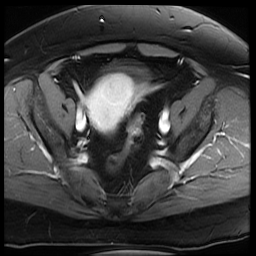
Picture 1: Axial slice of a post-contrast fat-suppressed T1-weighted MRI.
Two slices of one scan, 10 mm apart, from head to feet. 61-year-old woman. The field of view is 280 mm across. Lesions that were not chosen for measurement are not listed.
The picture shows an endometrial mass, 3.6 cm in long axis.
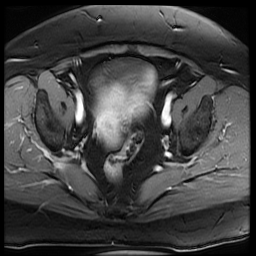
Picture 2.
The picture shows the edge of the endometrial mass, 1.8 × 1.6 cm.
Pathology of the endometrial mass: endometrioid adenocarcinoma of the endometrium.